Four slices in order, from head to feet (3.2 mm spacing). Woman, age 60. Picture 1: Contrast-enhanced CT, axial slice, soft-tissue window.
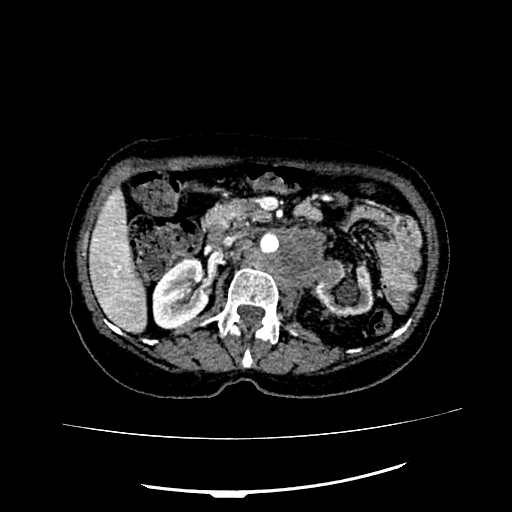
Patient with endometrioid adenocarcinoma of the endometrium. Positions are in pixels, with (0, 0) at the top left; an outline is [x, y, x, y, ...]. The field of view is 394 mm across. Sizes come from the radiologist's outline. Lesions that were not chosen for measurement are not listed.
Retroperitoneal mass: 70 mm in long axis; outline [286, 228, 299, 231, 316, 230, 324, 237, 320, 255, 331, 261, 337, 271, 332, 278, 302, 290, 287, 290, 280, 287, 271, 273, 252, 265, 249, 258, 249, 250, 255, 247, 264, 254, 272, 255, 280, 246, 278, 233].
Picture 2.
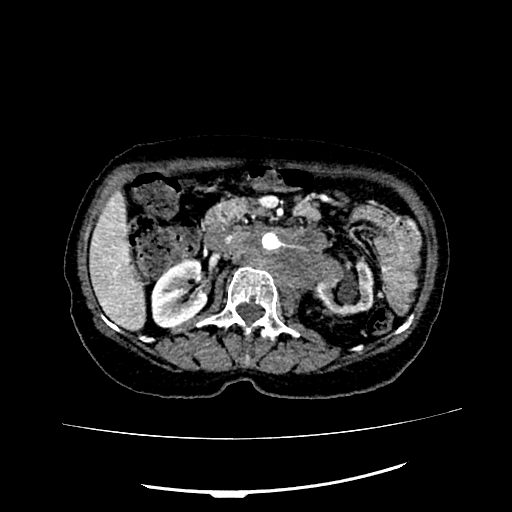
Retroperitoneal mass: 81 × 48 mm; outline [275, 228, 315, 230, 323, 235, 325, 251, 338, 272, 335, 278, 328, 281, 314, 282, 301, 289, 288, 289, 279, 285, 267, 270, 248, 263, 239, 252, 238, 241, 245, 232, 254, 231, 258, 234, 261, 245, 270, 249, 277, 244].
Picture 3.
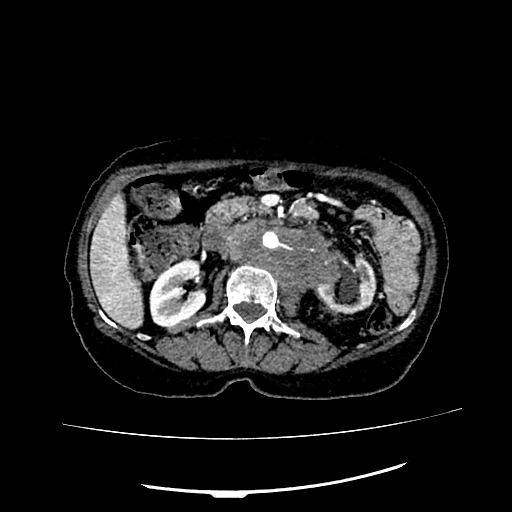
Retroperitoneal mass: 86 × 48 mm; outline [251, 223, 263, 227, 316, 232, 322, 235, 337, 257, 337, 271, 330, 280, 314, 282, 300, 290, 290, 290, 283, 287, 272, 272, 236, 258, 231, 251, 231, 236, 238, 227].
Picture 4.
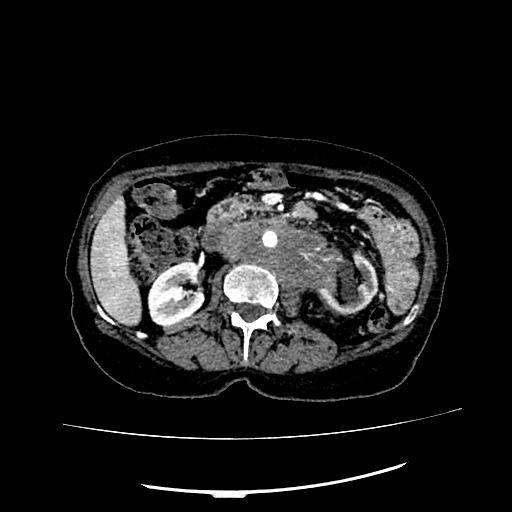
The picture shows a retroperitoneal mass, 89 mm in long axis; outline [251, 220, 262, 226, 281, 223, 299, 232, 314, 233, 324, 244, 337, 251, 335, 278, 324, 287, 311, 284, 301, 290, 290, 290, 282, 285, 273, 270, 236, 259, 229, 248, 229, 234, 235, 226].